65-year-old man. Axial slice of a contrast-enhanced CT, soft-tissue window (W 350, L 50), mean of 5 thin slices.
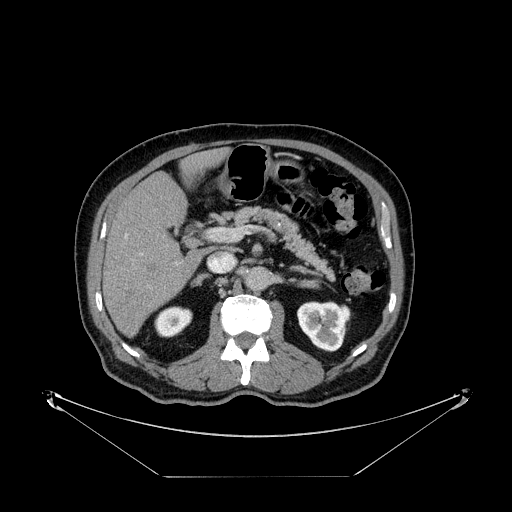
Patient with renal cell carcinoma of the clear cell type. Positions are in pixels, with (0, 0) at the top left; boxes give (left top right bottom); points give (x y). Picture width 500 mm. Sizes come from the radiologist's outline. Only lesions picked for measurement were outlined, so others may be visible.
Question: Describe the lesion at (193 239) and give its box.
Answer: Portal lymph node, 1.9 × 1.0 cm; box (184 238 203 247).